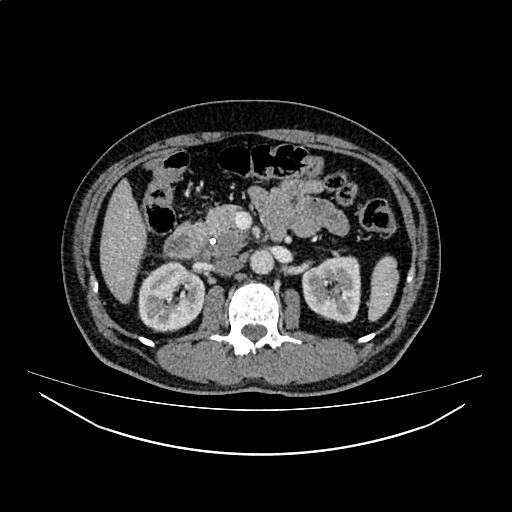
Picture 1: Axial slice of a contrast-enhanced CT, soft-tissue window (W 350, L 50).
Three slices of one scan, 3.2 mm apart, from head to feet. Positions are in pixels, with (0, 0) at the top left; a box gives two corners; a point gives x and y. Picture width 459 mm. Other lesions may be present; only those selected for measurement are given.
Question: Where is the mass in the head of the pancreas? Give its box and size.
Answer: Box x1=214 y1=231 x2=240 y2=256, 28 × 22 mm, mean 55 HU.
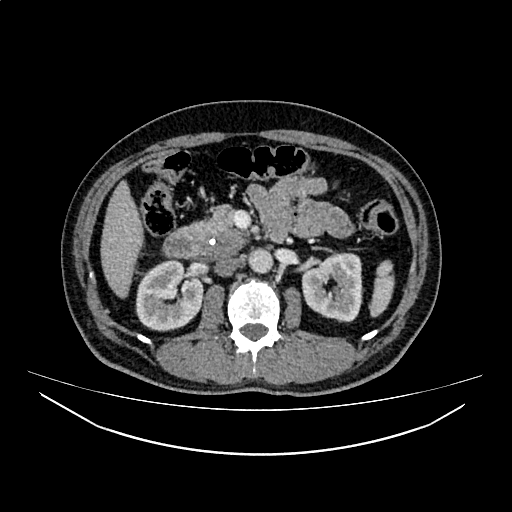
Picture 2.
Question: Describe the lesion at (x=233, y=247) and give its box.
Answer: Mass in the head of the pancreas, 31 × 22 mm, mean 55 HU; box x1=213 y1=229 x2=239 y2=258.
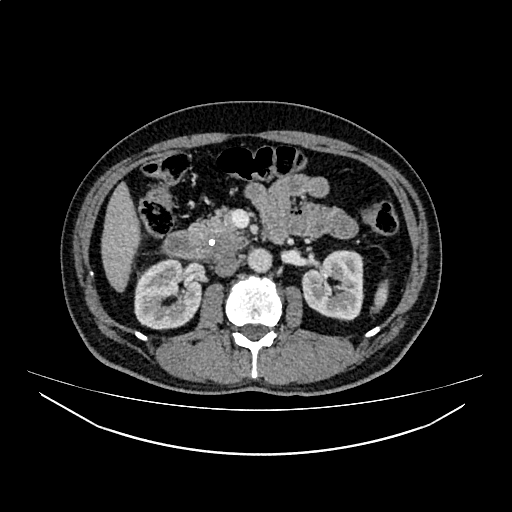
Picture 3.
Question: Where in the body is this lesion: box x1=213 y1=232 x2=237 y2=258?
Answer: Mass in the head of the pancreas, 28 × 22 mm, averaging 55 HU.
The mass in the head of the pancreas proved to be ductal adenocarcinoma of the pancreas.